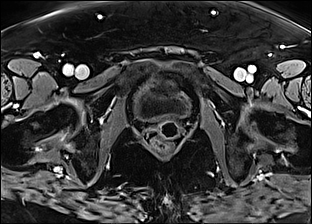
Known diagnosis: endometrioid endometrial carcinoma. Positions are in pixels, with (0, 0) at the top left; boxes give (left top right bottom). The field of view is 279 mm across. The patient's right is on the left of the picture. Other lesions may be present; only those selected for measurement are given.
The outer part of the uterus is seen (13 × 10 mm); box (163 79 176 89).
Fat-suppressed T1-weighted MRI, axial slice.